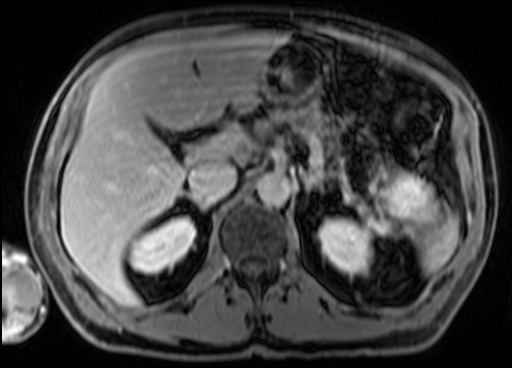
TECHNIQUE: Axial slice of a post-contrast fat-suppressed T1-weighted MRI.
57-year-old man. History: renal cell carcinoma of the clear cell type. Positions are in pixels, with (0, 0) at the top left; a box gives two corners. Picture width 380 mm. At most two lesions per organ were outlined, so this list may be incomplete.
FINDINGS: Outer part of the mass in the left kidney: 4.4 × 3.6 cm; box x1=378 y1=170 x2=430 y2=218.